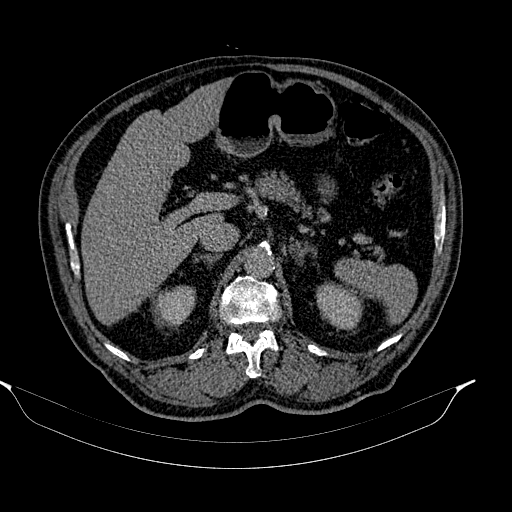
Picture 1: Axial slice of a contrast-enhanced CT, soft-tissue window (W 400, L 90).
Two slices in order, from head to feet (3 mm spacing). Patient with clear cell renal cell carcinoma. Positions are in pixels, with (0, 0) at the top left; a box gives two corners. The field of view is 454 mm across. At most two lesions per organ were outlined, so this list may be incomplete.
Selected for measurement:
- Lesion in the left adrenal gland: 1.9 × 1.5 cm, mean 15 HU; box x1=288 y1=241 x2=305 y2=261
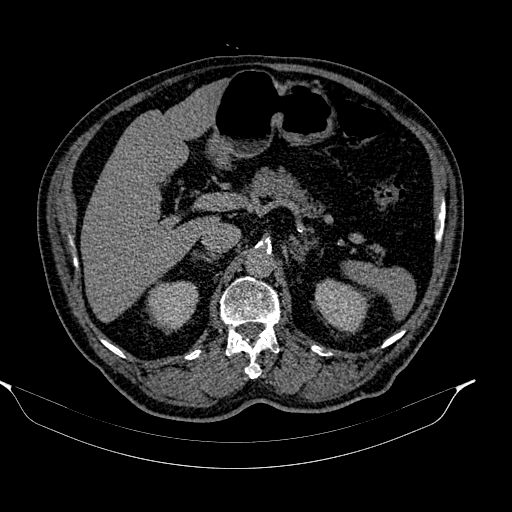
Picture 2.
- Lesion in the left adrenal gland: 1.9 × 1.7 cm, mean 10 HU; box x1=288 y1=239 x2=307 y2=259